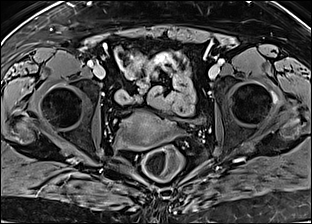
Axial slice of a post-contrast fat-suppressed T1-weighted MRI.
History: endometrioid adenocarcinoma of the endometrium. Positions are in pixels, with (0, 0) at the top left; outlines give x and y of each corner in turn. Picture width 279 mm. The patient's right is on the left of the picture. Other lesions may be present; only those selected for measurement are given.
Outer part of the uterus: 23 mm in long axis; <outline>144 111 150 113 155 123 154 131 148 134 140 134 134 131 132 125 132 119 135 112</outline>.